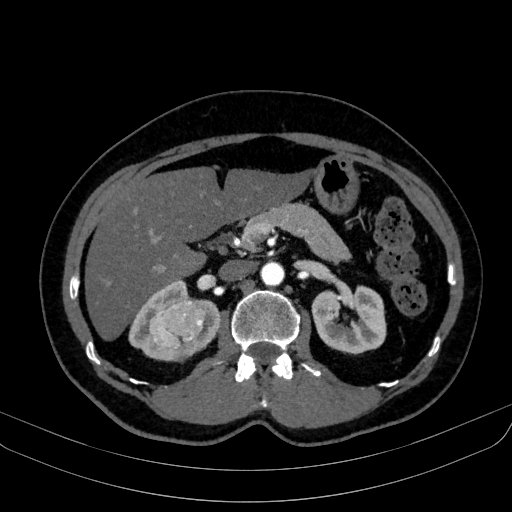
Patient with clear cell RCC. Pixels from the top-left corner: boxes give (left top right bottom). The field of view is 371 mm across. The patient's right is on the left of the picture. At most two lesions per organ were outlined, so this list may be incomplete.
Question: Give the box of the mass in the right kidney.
Answer: Box (162 301 203 334), 3.1 × 2.4 cm, about 140 HU.
Contrast-enhanced CT (arterial phase), axial slice, soft-tissue window (W 400, L 90).